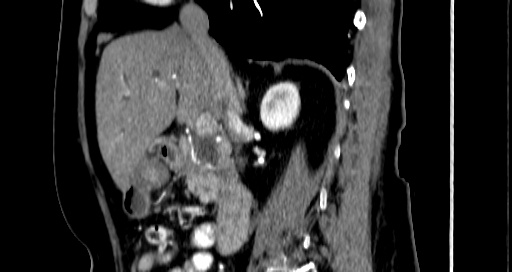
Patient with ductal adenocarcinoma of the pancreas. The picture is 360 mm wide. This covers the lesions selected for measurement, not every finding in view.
A tumor in the head of the pancreas is seen (30 × 27 mm).
Contrast-enhanced CT (arterial phase), sagittal reformat, soft-tissue window.